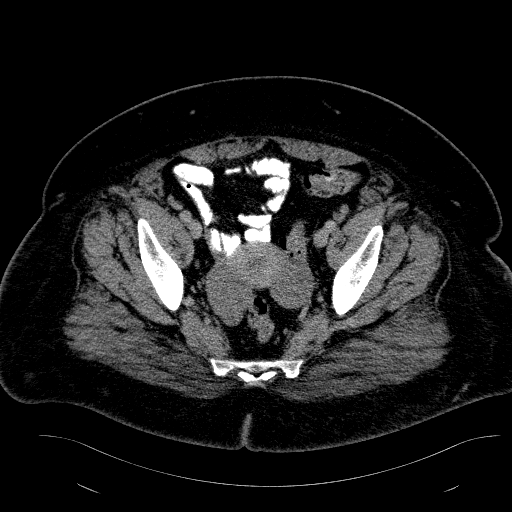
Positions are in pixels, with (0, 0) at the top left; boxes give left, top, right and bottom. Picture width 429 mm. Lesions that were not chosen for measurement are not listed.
- Region outlined for the tumor in the uterus: 24 × 20 mm, averaging 60 HU; <box>243 252 269 275</box>
- Left pelvic lymph node: 17 × 11 mm, mean 45 HU; <box>333 204 348 222</box>
Pathology of the tumor in the uterus: endometrial carcinoma, endometrioid type.
CT, axial slice, soft-tissue window (W 300, L 70).